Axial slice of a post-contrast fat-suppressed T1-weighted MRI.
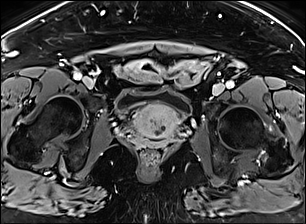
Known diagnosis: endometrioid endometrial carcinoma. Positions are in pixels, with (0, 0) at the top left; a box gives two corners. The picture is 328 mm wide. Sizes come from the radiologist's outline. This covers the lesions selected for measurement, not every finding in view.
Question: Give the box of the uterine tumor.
Answer: Box x1=143 y1=109 x2=170 y2=137, 3.2 × 3.0 cm.